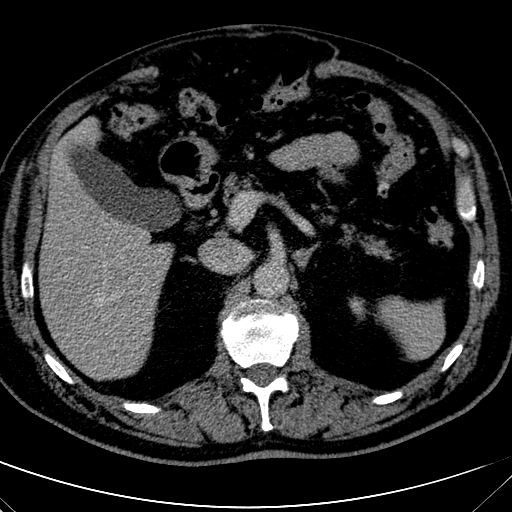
Venous-phase CT, axial slice, soft-tissue window, mean of 3 thin slices.
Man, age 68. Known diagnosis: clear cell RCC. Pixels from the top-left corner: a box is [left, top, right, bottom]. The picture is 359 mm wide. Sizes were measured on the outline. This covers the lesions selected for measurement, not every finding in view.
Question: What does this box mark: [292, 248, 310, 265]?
Answer: Left adrenal lesion, 14 × 12 mm.